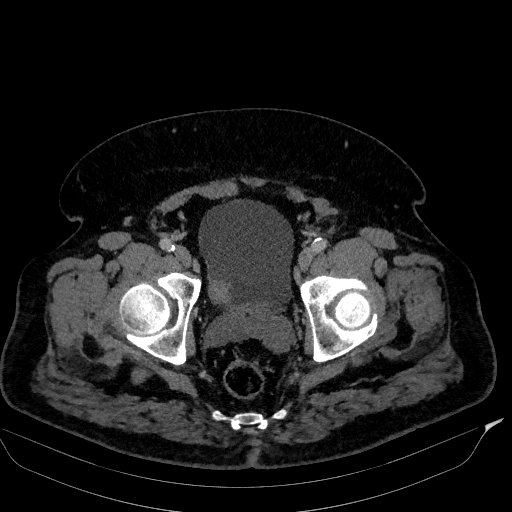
Picture 1: Contrast-enhanced CT (venous phase), axial slice, soft-tissue window (W 400, L 90).
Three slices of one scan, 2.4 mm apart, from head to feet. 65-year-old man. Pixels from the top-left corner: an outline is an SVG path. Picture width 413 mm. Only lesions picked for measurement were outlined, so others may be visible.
Selected for measurement: A lesion in the urinary bladder is seen (21 × 17 mm); outline M218 280L225 284L230 294L228 301L215 303L210 299L209 287L211 281Z.
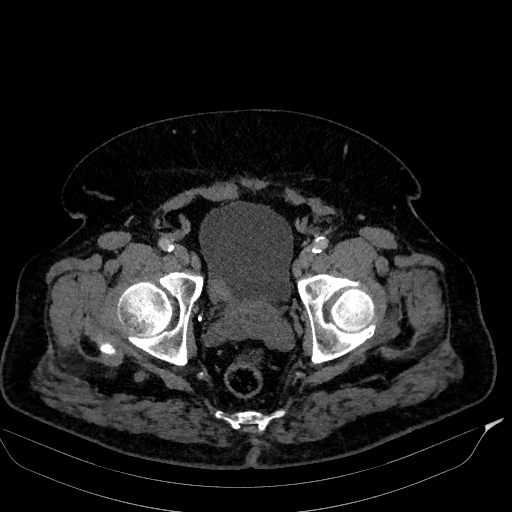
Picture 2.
A lesion in the urinary bladder is seen (19 × 16 mm); outline M218 280L225 283L229 293L227 298L215 300L211 298L210 285L212 281Z.
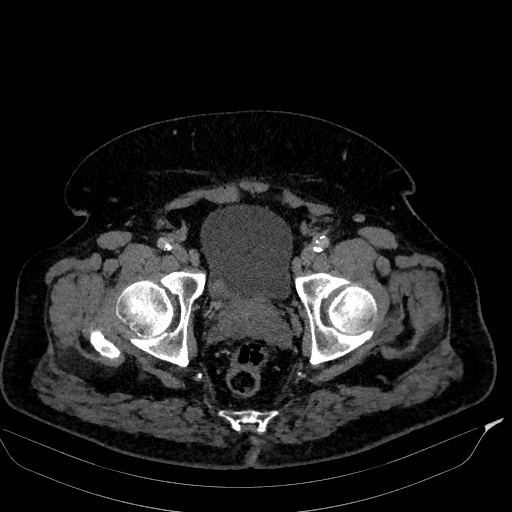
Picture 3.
A lesion in the urinary bladder is seen (13 mm in long axis); outline M216 281L222 282L225 287L223 294L218 296H214L212 291L213 284Z.